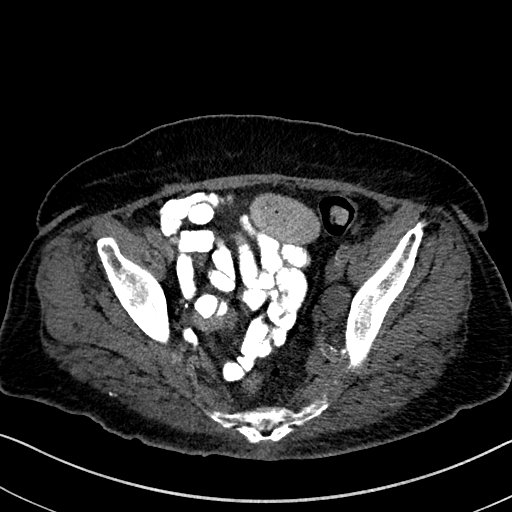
Picture 1: CT, axial slice, soft-tissue window (W 450, L 110).
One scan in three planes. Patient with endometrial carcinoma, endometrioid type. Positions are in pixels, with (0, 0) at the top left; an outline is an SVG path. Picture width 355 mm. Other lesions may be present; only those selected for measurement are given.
| Finding | Details | Position |
|---|---|---|
| Edge of the uterus | 3.0 × 1.1 cm | outline M231 310H234L236 313L235 321L232 326L219 327L214 331H208L195 325L194 321L196 318L205 320L211 317L222 318Z |
| Left iliac lymph node | 2.0 cm in short axis | outline M337 284H343L347 286L350 292V298L344 318L331 319L325 314L321 306V296L328 287Z |
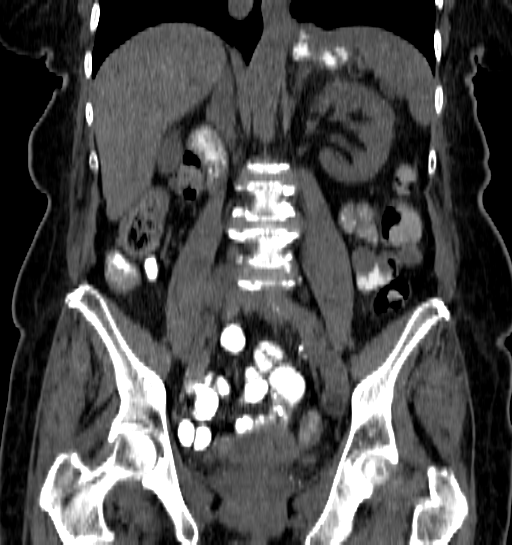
Picture 2: Coronal reformat of a CT, soft-tissue window (W 450, L 110).
| Finding | Details | Position |
|---|---|---|
| Right retroperitoneal lymph node | 1.4 cm in short axis | outline M218 264L230 265L237 274L226 278L219 297L208 302L204 301L201 295L206 292L205 286L207 278L214 275L216 265Z |
| Edge of the uterus | 5.1 × 1.1 cm | outline M239 468L248 476H284L292 481L221 483L219 481L223 472Z |
| Left iliac lymph node | 2.0 cm in short axis | outline M325 350L336 351L347 369L349 408L347 413L336 419L330 418L321 400L323 373L326 369L322 353Z |
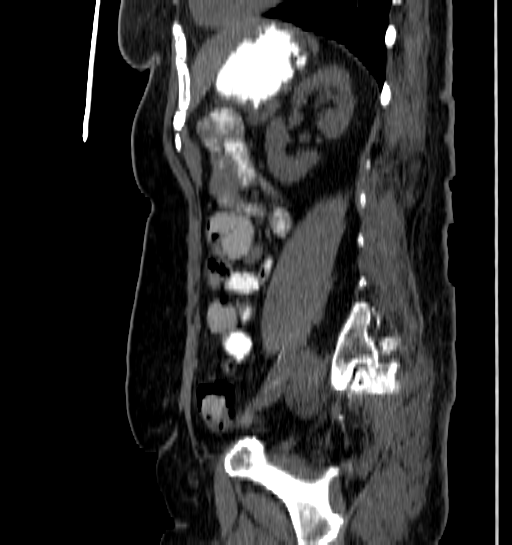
Picture 3: CT, sagittal reformat, soft-tissue window (W 450, L 110).
- Left iliac lymph node: 2.5 cm in short axis; outline M308 346L317 357L324 360L328 369L317 390L320 399L318 413L313 418L303 419L288 409L284 399L299 365V352Z
Over the whole scan the left iliac lymph node measures 2.7 × 2.0 cm across and 5.1 cm from top to bottom, about 15 mL.